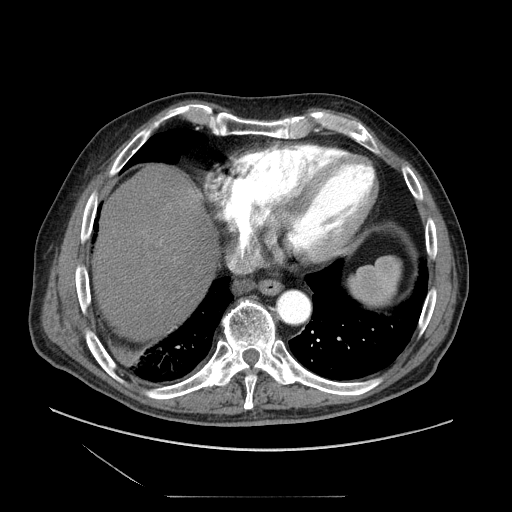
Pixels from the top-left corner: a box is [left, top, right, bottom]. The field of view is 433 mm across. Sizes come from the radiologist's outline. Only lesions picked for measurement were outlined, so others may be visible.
Selected for measurement: Mediastinal lymph node: 13 mm in short axis; box [231, 279, 255, 294].
Contrast-enhanced CT (arterial phase), axial slice, soft-tissue window.